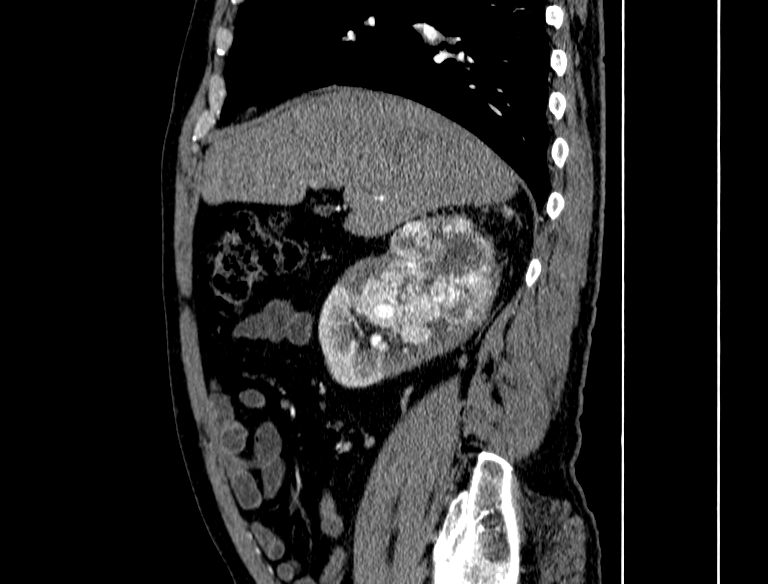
Arterial-phase CT, sagittal reformat, soft-tissue window (W 300, L 70).
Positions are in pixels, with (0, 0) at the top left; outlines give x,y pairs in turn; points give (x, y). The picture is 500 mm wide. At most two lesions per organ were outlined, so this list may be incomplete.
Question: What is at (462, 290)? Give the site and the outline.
Answer: Outlined region in the right kidney, 11.9 × 9.3 cm, averaging 85 HU; outline (433,215,466,215,492,237,494,260,499,264,500,281,490,314,476,331,449,352,392,377,384,377,369,362,374,349,370,338,376,333,375,329,360,317,353,316,330,294,331,290,344,274,344,270,356,261,387,251,393,232,407,221).